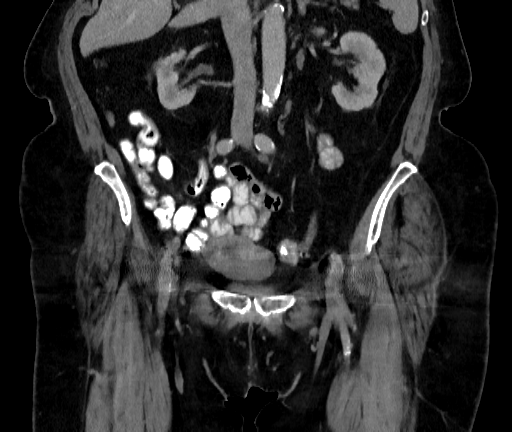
Venous-phase CT, coronal reformat, soft-tissue window (W 400, L 90).
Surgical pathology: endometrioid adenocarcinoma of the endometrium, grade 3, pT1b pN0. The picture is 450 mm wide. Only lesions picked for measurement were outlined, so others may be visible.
The picture shows the uterus (wall and tumor together), 6.6 cm in long axis, averaging 55 HU.